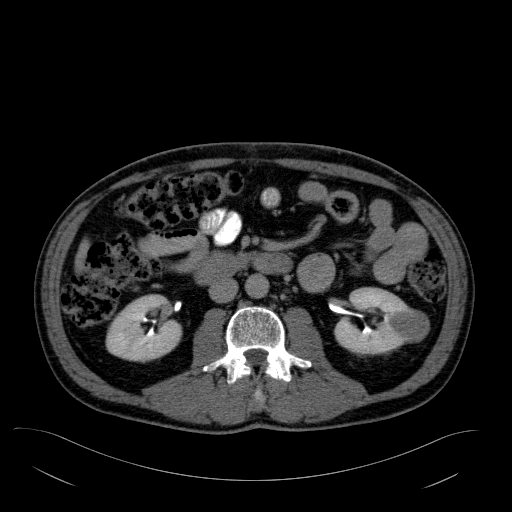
Contrast-enhanced CT (delayed phase), axial slice, soft-tissue window.
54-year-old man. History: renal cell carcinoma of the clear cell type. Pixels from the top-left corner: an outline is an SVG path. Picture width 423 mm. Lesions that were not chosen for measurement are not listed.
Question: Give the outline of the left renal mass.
Answer: Outline M398 310H416L426 317L428 322V332L422 340L415 342L409 341L390 329L388 323L389 315Z, 36 × 26 mm.